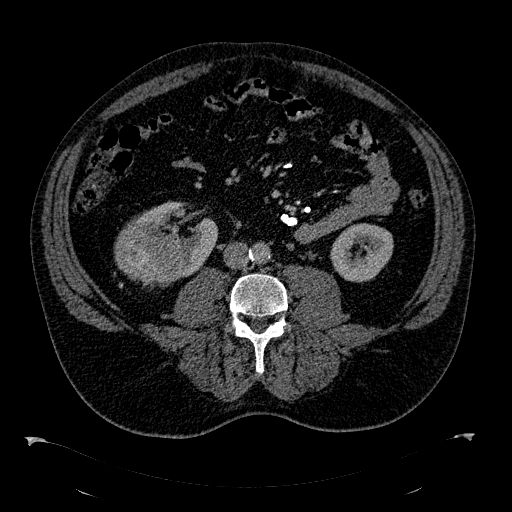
Picture 1: Contrast-enhanced CT, axial slice, soft-tissue window.
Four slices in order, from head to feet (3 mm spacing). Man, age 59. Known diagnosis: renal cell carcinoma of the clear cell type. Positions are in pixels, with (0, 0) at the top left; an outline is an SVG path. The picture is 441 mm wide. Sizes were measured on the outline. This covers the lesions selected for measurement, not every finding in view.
FINDINGS: The picture shows a tumor in the right kidney, 6.5 cm in long axis; outline M144 220L154 223L163 233L176 234L185 255L182 274L166 285L143 283L120 270L114 249L120 231L126 223Z.
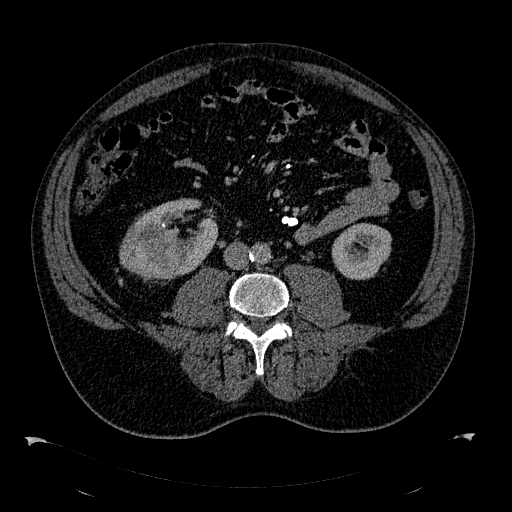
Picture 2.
FINDINGS: The picture shows the outer part of the tumor in the right kidney, 5.8 cm in long axis; outline M145 222L153 223L162 231L173 234L181 253V264L177 274L167 278L149 279L132 273L123 267L120 257V247L127 229L135 224Z.
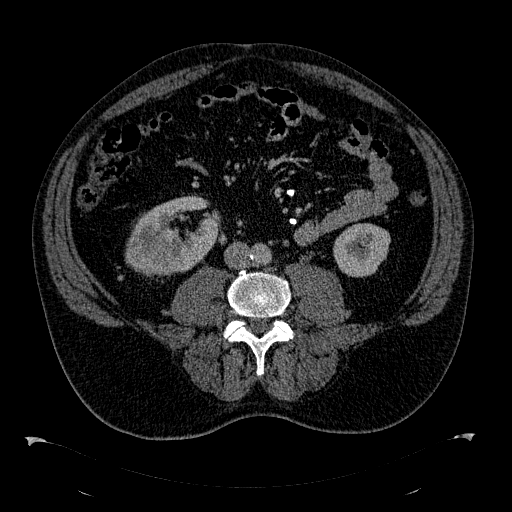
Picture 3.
FINDINGS: Edge of the tumor in the right kidney: 5.1 × 4.3 cm; outline M156 223L175 245L178 259L176 271L164 275H153L130 268L125 261L124 254L131 231L140 225Z.
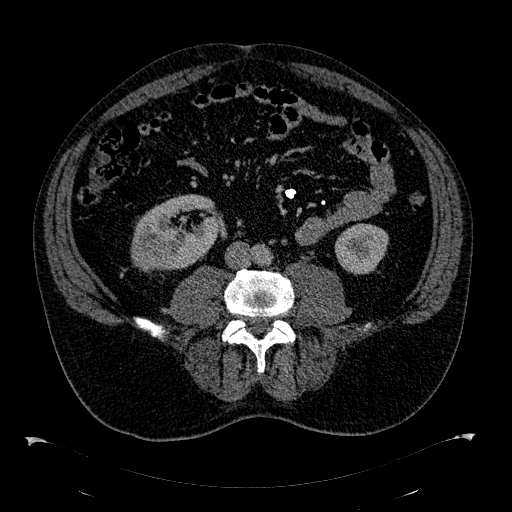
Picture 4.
FINDINGS: The edge of the tumor in the right kidney is seen (4.3 × 3.7 cm); outline M154 227L164 232L173 245L174 256L172 265L164 269L147 270L133 264L130 247L135 231L141 228Z.